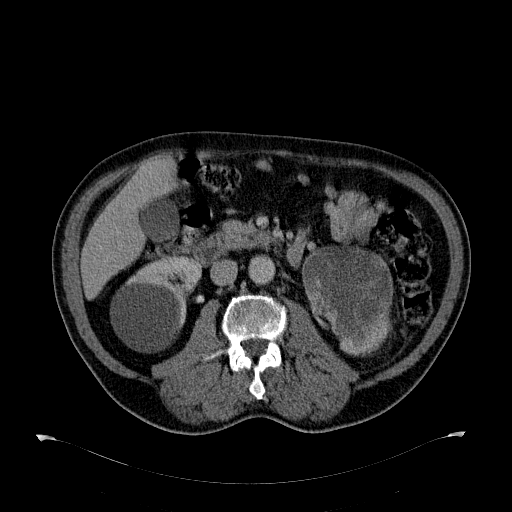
Contrast-enhanced CT (venous phase), axial slice, soft-tissue window, mean of 3 thin slices.
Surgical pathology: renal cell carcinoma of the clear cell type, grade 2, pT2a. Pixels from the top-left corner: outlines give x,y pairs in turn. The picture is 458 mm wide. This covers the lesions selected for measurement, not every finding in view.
- Mass in the left kidney: 104 mm in long axis; outline (324,246,366,248,379,255,390,272,392,315,389,331,381,345,370,352,355,353,343,348,335,336,330,320,302,287,300,274,304,262,312,253)